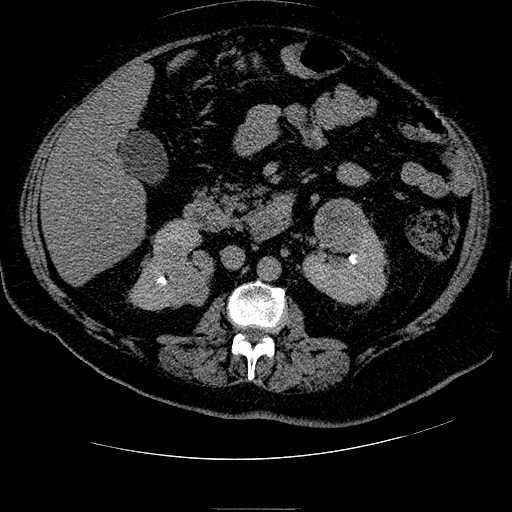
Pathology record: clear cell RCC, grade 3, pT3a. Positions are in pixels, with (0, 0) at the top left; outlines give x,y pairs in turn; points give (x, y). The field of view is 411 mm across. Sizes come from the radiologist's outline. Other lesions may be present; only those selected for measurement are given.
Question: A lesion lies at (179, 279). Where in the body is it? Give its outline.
Answer: Mass in the right kidney, 54 × 38 mm, about 60 HU; outline (176,243,184,244,188,263,197,270,208,287,204,302,198,306,188,303,170,307,164,303,164,294,169,286,166,251).
Axial slice of a delayed-phase CT, soft-tissue window (W 300, L 70).